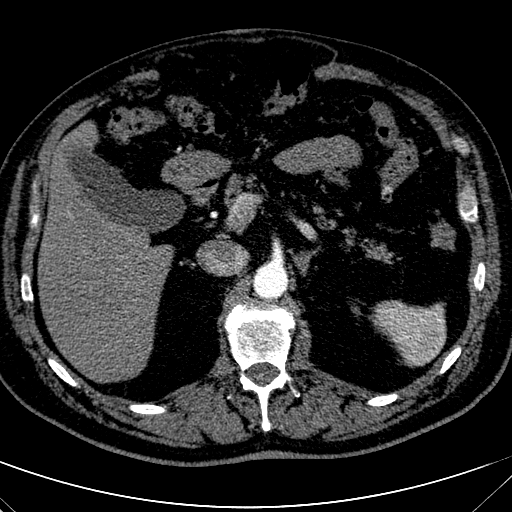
Picture 1: Arterial-phase CT, axial slice, soft-tissue window.
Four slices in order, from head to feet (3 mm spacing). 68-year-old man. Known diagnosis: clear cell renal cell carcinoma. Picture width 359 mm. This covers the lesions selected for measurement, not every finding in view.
The picture shows a lesion in the left adrenal gland, 1.3 × 1.2 cm.
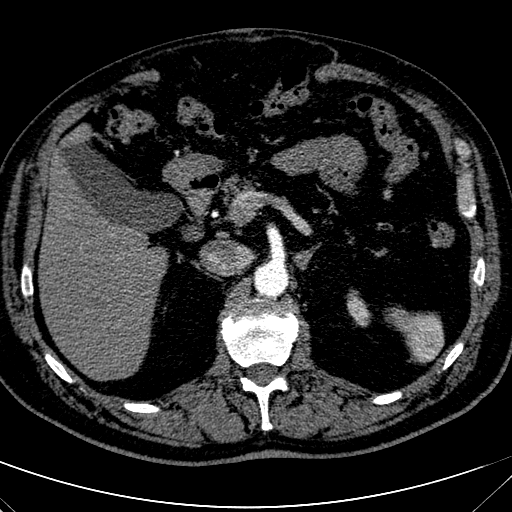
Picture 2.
A lesion in the left adrenal gland is seen (1.3 × 1.3 cm).
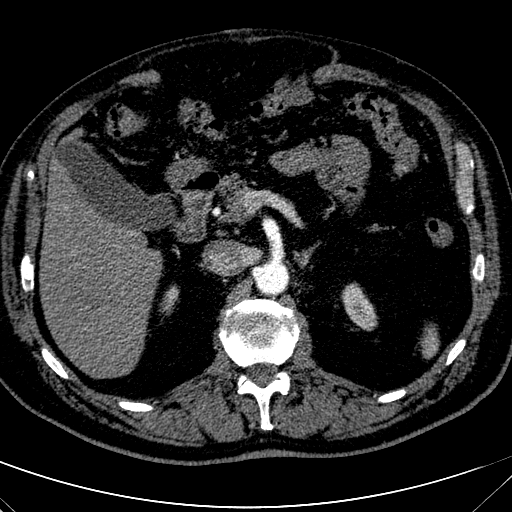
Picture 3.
A lesion in the left adrenal gland is seen (1.0 cm in long axis).
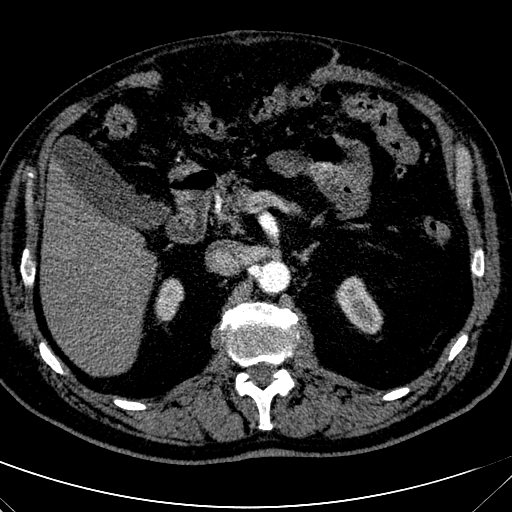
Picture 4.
The outer part of the lesion in the left adrenal gland is seen (0.7 cm in long axis).